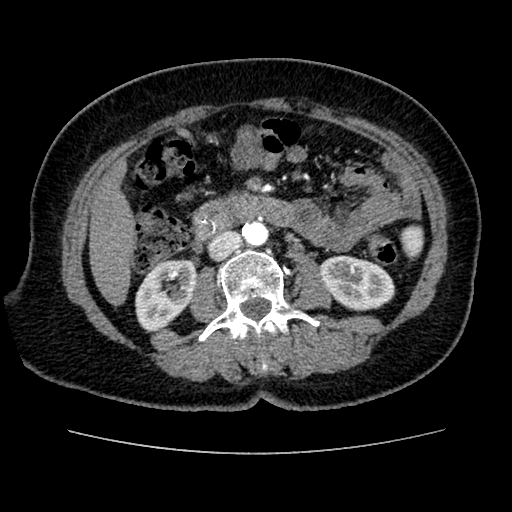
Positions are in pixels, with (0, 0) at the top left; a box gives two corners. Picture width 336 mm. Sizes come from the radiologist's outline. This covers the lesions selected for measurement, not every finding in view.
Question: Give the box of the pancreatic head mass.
Answer: Box x1=221 y1=209 x2=240 y2=229, 1.5 cm in long axis.
Pathology of the pancreatic head mass: pancreatic ductal adenocarcinoma.
Contrast-enhanced CT (arterial phase), axial slice, soft-tissue window (W 350, L 50).